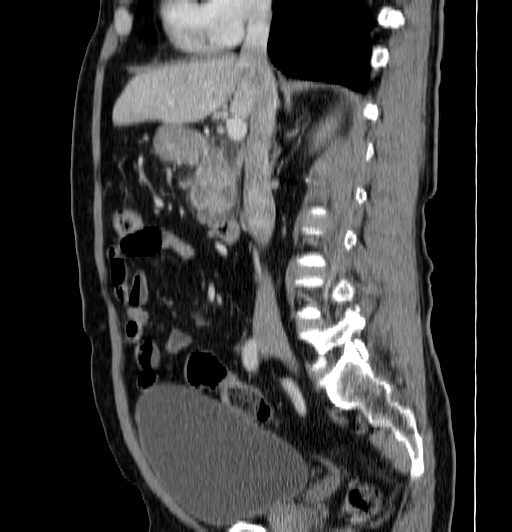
TECHNIQUE: Sagittal reformat of a CT, soft-tissue window (W 360, L 60).
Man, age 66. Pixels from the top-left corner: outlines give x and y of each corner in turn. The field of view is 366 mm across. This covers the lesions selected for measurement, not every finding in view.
FINDINGS: Region outlined for the tumor in the pancreas: 57 × 35 mm; <outline>206 154 240 154 241 163 237 170 243 173 237 179 238 191 229 212 213 223 199 223 191 204 193 172 199 170 200 162</outline>.